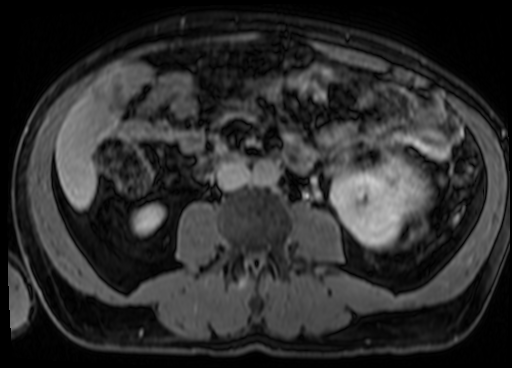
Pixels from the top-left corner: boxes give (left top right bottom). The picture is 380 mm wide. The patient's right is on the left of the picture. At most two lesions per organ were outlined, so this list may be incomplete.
The picture shows the edge of the mass in the left kidney, 47 mm in long axis; box (372 163 430 216).
Axial slice of a post-contrast fat-suppressed T1-weighted MRI.